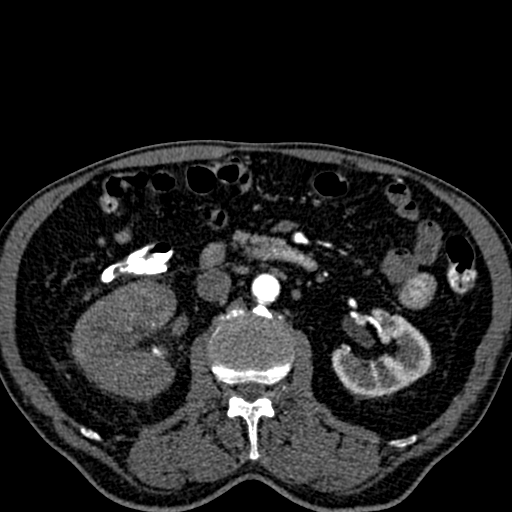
Picture 1: Axial slice of a contrast-enhanced CT (arterial phase), soft-tissue window.
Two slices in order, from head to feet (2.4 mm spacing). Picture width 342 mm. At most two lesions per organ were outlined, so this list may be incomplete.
FINDINGS: The picture shows the region outlined for the tumor in the right kidney, 8.2 cm in long axis.
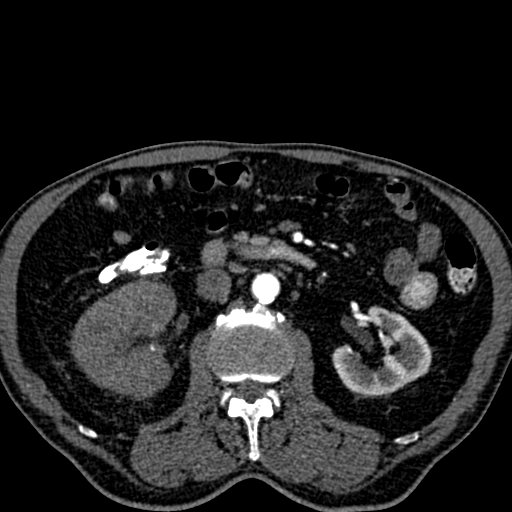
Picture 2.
FINDINGS: Region outlined for the tumor in the right kidney: 8.2 × 7.4 cm.
IMPRESSION: Tissue diagnosis of the tumor in the right kidney: clear cell RCC.